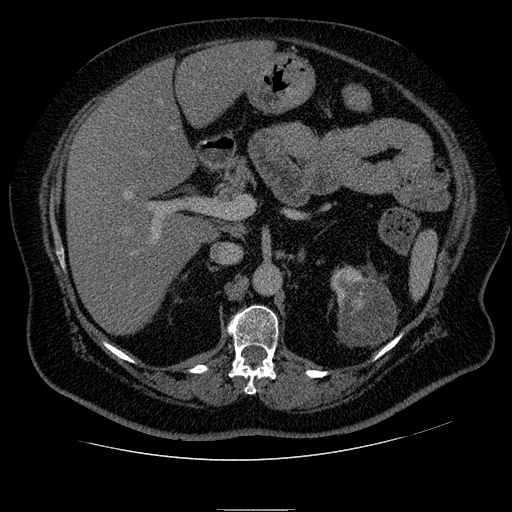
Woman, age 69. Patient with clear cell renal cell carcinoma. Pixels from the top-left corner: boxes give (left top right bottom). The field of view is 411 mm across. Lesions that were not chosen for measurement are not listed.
- Mass in the left kidney: 56 × 53 mm; box (339 279 397 346)
Contrast-enhanced CT, axial slice, soft-tissue window (W 450, L 110).